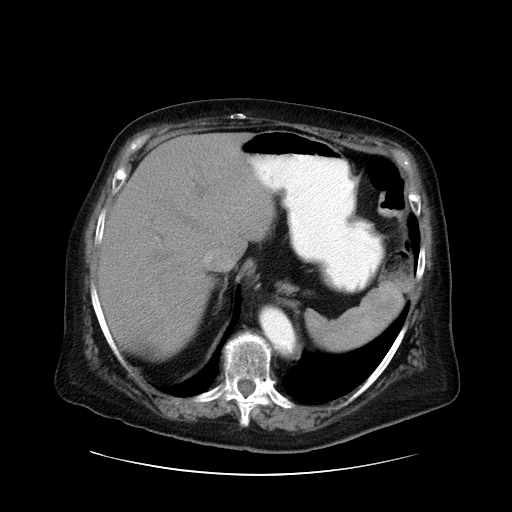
Picture 1: Contrast-enhanced CT, axial slice, soft-tissue window (W 350, L 50).
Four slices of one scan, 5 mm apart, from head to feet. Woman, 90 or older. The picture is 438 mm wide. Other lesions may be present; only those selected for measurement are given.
Measured lesion: Right adrenal lesion: 1.1 × 1.0 cm.
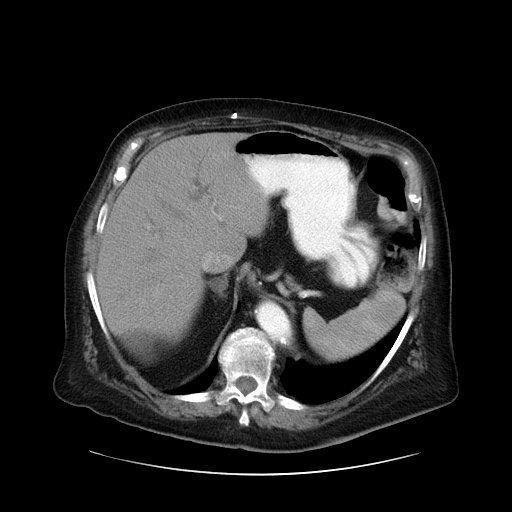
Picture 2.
The picture shows a right adrenal lesion, 1.8 × 1.5 cm.
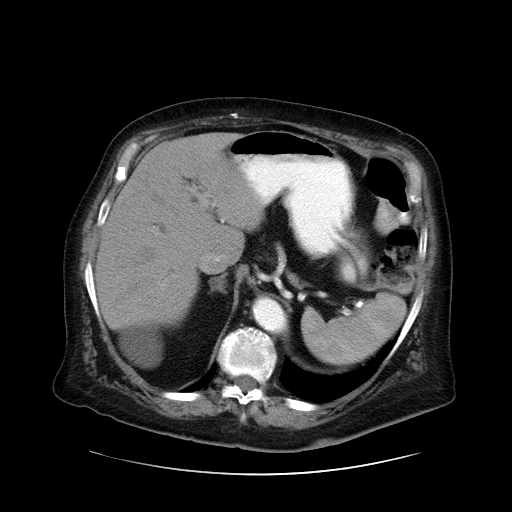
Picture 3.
The picture shows a right adrenal lesion, 1.8 cm in long axis.
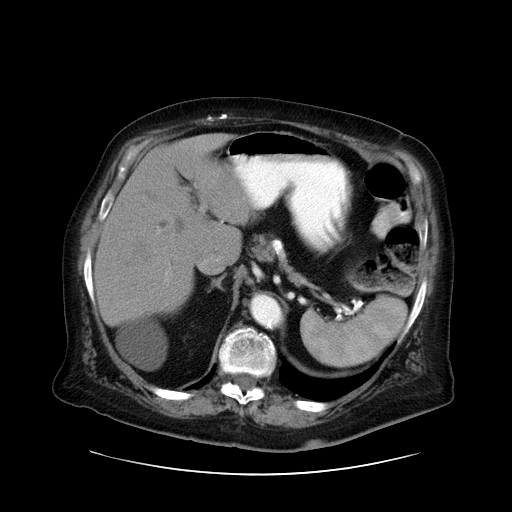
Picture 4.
Edge of the right adrenal lesion: 0.8 cm in long axis.